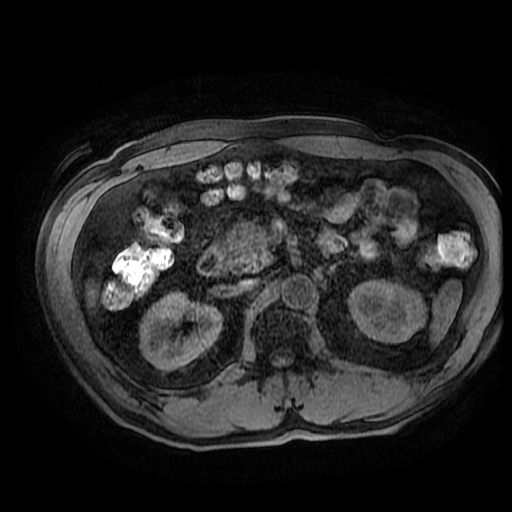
Picture 1: Fat-suppressed T1-weighted MRI, axial slice.
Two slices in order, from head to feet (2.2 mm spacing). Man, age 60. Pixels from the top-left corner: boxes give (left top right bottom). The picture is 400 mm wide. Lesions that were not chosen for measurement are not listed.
FINDINGS: The picture shows a mass in the head of the pancreas, 35 × 22 mm; box (221 221 262 254).
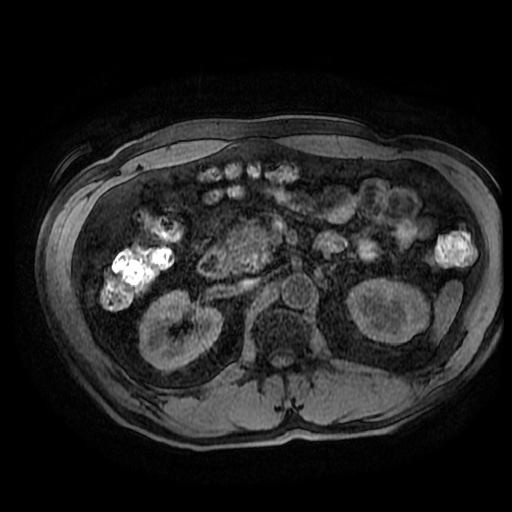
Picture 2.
FINDINGS: The picture shows a mass in the head of the pancreas, 29 mm in long axis; box (228 223 261 251).
IMPRESSION: Tissue diagnosis of the mass in the head of the pancreas: pancreatic ductal adenocarcinoma.